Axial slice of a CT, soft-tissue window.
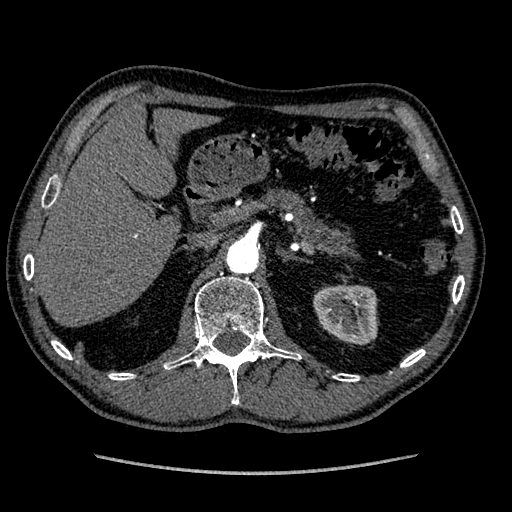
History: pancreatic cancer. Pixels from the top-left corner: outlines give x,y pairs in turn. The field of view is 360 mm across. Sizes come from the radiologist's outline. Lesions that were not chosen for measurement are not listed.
FINDINGS: The region outlined for the tumor in the pancreas is seen (74 mm in long axis); outline (270,189,290,189,299,193,313,216,351,237,351,252,342,256,332,256,302,240,295,228,293,213,267,203,263,197,264,193).